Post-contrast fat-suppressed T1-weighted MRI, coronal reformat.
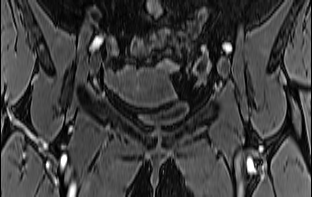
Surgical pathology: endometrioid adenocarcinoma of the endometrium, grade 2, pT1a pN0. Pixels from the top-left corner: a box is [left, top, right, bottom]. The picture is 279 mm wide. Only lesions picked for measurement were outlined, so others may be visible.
- Uterus with the tumor inside it: 56 × 38 mm; box [115, 65, 177, 109]